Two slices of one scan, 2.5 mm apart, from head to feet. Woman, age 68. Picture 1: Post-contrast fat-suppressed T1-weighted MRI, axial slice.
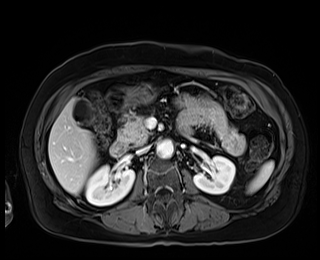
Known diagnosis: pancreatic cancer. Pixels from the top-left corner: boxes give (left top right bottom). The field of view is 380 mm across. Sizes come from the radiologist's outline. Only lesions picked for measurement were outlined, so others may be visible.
- Mass in the pancreas: 17 × 12 mm; box (131 122 140 135)
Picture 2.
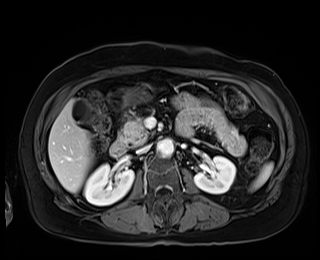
- Edge of the mass in the pancreas: 14 × 10 mm; box (132 123 140 134)